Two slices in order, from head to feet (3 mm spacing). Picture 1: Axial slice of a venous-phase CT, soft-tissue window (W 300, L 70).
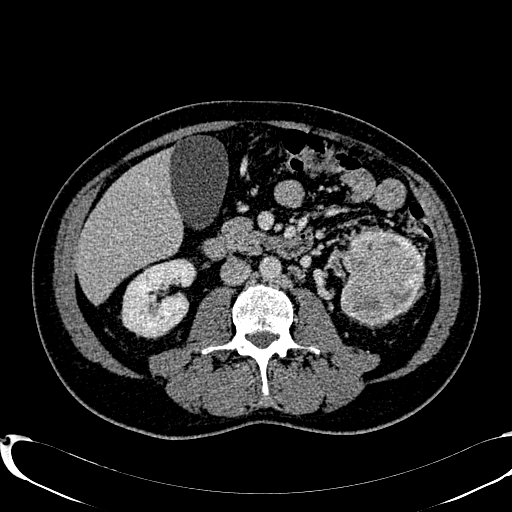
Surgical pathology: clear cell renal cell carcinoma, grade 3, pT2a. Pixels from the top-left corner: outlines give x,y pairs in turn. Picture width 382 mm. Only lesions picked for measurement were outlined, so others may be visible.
FINDINGS: The picture shows the outlined region in the left kidney, 73 × 64 mm, mean 100 HU; outline (369,229,391,231,406,237,418,248,423,261,422,280,412,303,401,313,372,324,363,323,349,316,342,308,341,301,343,288,349,277,343,261,345,250,356,232).
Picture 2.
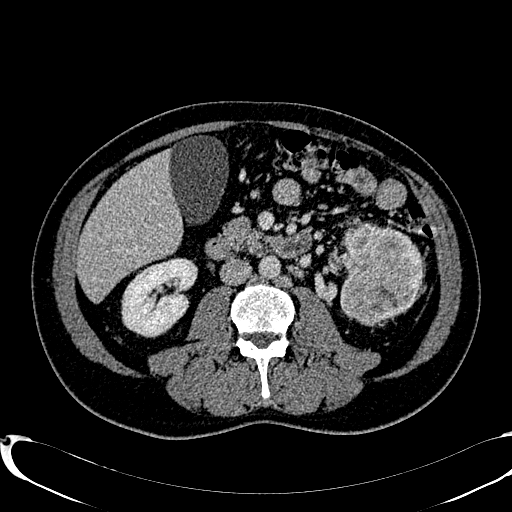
FINDINGS: Outlined region in the left kidney: 75 × 62 mm, averaging 95 HU; outline (358,224,386,227,402,233,415,244,424,260,421,282,411,305,400,313,373,323,363,323,346,314,341,303,342,287,348,273,343,264,344,236).